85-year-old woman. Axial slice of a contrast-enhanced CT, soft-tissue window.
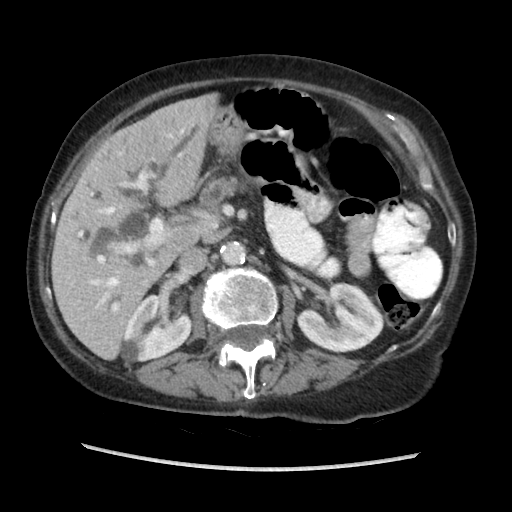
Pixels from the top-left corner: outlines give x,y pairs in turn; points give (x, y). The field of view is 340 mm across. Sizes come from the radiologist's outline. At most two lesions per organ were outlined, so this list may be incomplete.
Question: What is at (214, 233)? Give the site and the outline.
Answer: Retroperitoneal lymph node, 10 mm in short axis; outline (231,228,231,231,226,237,215,243,209,244,203,241,203,234,207,230).